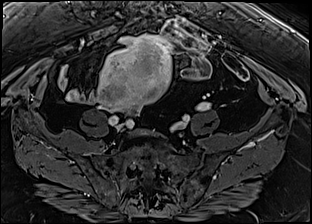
Picture 1: Post-contrast fat-suppressed T1-weighted MRI, axial slice.
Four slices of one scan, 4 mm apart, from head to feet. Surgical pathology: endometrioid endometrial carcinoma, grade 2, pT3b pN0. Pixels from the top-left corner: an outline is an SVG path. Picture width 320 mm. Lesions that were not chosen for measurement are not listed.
- Tumor-bearing uterus: 96 × 66 mm; outline M145 33L159 35L172 46L168 87L155 102L117 109L97 102L99 73L109 53L127 47Z
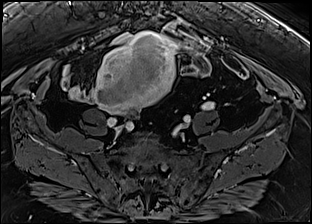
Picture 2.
- Tumor-bearing uterus: 103 × 71 mm; outline M143 30L171 38L176 45L175 75L166 95L151 105L129 109L120 115L111 114L96 105L93 96L97 73L105 54Z
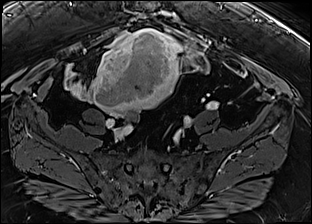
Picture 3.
- Tumor-bearing uterus: 109 × 77 mm; outline M144 28L157 30L178 40L183 48L176 59L178 77L173 92L157 106L138 111L129 110L122 117L111 115L97 106L92 81L102 55L114 44Z
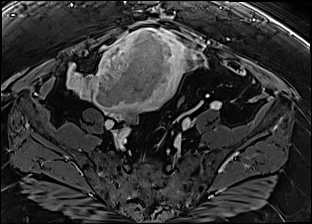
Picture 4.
- Tumor-bearing uterus: 110 × 80 mm; outline M148 28L183 43L186 49L184 70L172 96L158 108L132 112L117 120L96 105L93 100V85L101 58L123 38L137 30Z